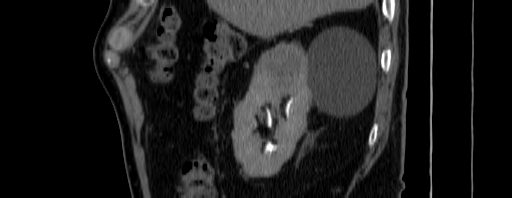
Sagittal reformat of a delayed-phase CT, soft-tissue window (W 450, L 110).
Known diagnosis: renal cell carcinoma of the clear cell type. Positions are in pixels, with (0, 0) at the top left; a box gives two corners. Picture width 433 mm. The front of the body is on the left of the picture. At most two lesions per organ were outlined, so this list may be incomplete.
[{"finding": "tumor in the right kidney", "details": "4.5 × 3.8 cm", "box": "x1=256 y1=41 x2=304 y2=90"}]